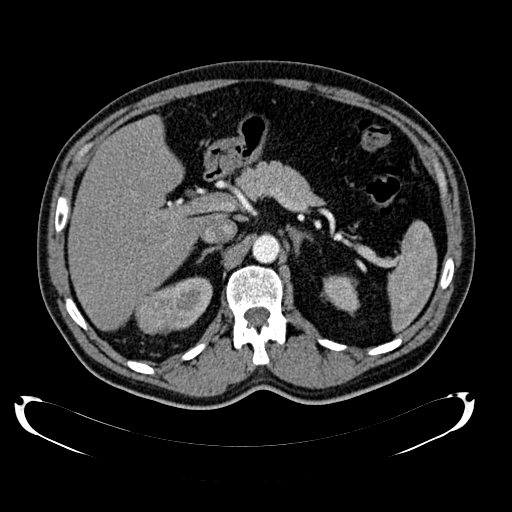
Picture 1: Contrast-enhanced CT (arterial phase), axial slice, soft-tissue window (W 350, L 50), mean of 3 thin slices. 443 mm wide.
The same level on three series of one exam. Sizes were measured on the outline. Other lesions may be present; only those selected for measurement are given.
- Right renal mass: 4.0 cm in long axis, averaging 70 HU
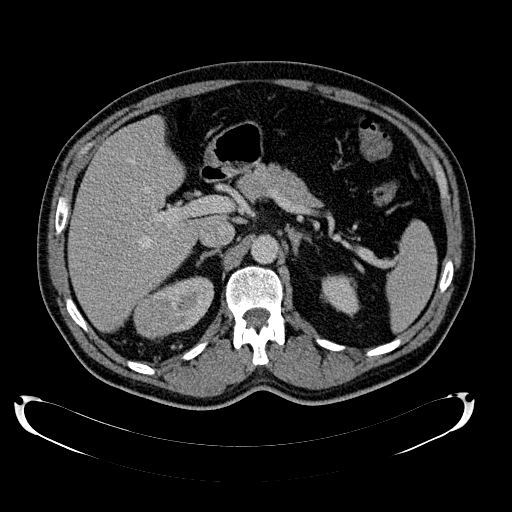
Picture 2: Venous-phase CT, axial slice, soft-tissue window (W 360, L 60), mean of 3 thin slices. 443 mm wide.
- Right renal mass: 3.8 cm in long axis, averaging 75 HU
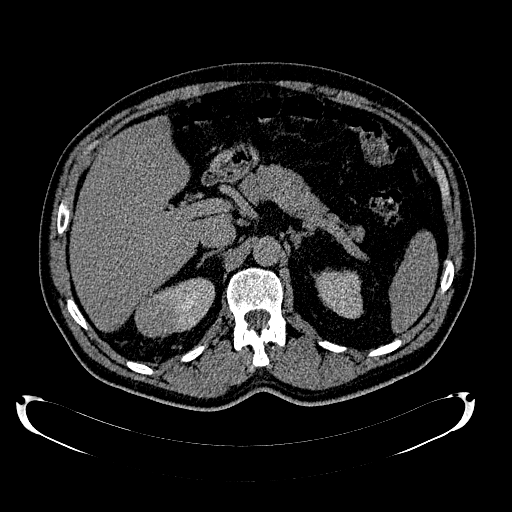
Picture 3: Contrast-enhanced CT (delayed phase), axial slice, soft-tissue window (W 300, L 70). 444 mm wide.
- Right renal mass: 4.2 × 3.7 cm, about 65 HU
The right renal mass measures 70 HU on picture 1 (arterial phase), 75 HU on picture 2 (venous phase) and 65 HU on picture 3 (delayed phase).
The right renal mass proved to be renal cell carcinoma of the clear cell type.